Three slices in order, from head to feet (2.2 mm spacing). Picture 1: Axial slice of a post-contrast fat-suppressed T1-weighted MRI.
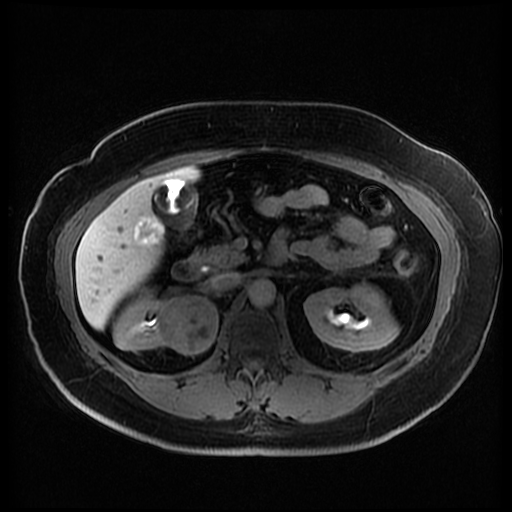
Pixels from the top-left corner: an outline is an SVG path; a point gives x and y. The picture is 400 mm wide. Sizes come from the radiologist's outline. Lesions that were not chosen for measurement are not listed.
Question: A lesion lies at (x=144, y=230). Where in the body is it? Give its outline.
Answer: Hepatic lesion, 2.6 × 2.3 cm; outline M150 215L161 221L164 226V234L160 241L153 244H140L134 238V226L139 218Z.
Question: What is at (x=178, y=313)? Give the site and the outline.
Answer: Mass in the right kidney, 5.0 × 4.7 cm; outline M182 294H193L210 301L214 307L218 319V332L214 342L202 352L195 354L178 352L161 338L158 326V313L161 306L169 299Z.
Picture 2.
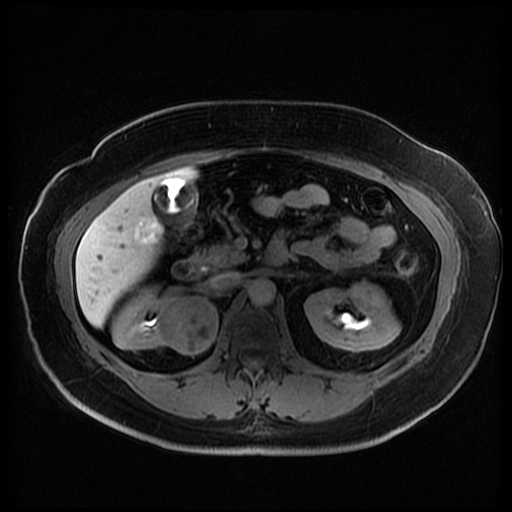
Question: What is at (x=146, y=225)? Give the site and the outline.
Answer: Hepatic lesion, 2.5 × 2.2 cm; outline M150 216L156 218L161 223L163 228V233L160 240L154 243L144 244L138 242L134 238L133 235V227L135 222L141 217Z.
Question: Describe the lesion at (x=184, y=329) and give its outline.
Answer: Mass in the right kidney, 4.8 × 4.6 cm; outline M180 296H195L209 302L217 316L214 337L198 353L185 354L164 341L160 332L158 316L161 307Z.
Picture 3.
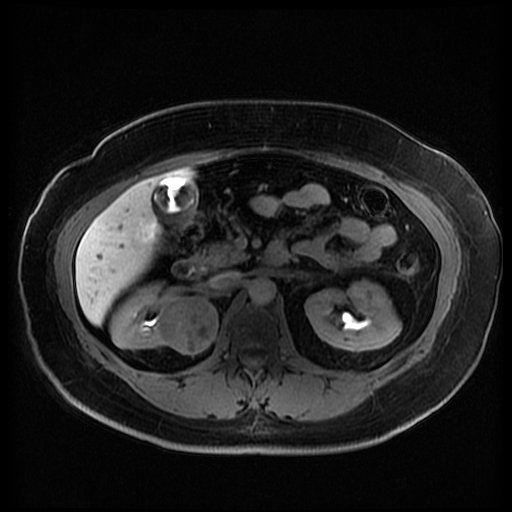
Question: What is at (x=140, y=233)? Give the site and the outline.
Answer: Hepatic lesion, 2.1 × 1.8 cm; outline M151 218L157 221L158 224L154 237L149 242H142L137 238L135 233V227L140 220Z.
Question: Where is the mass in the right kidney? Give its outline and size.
Answer: Outline M177 298H199L209 302L215 312L216 337L210 345L197 352L186 353L178 350L162 335L159 325L160 310L166 303Z, 4.9 cm in long axis.